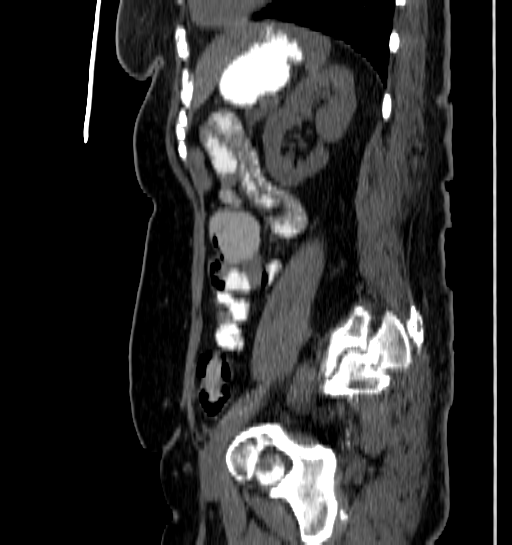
CT, sagittal reformat, soft-tissue window (W 450, L 110).
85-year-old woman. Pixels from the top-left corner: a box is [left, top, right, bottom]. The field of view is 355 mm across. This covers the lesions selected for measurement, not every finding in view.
Selected for measurement:
- Left iliac lymph node: 2.3 cm in short axis; box [285, 363, 318, 414]